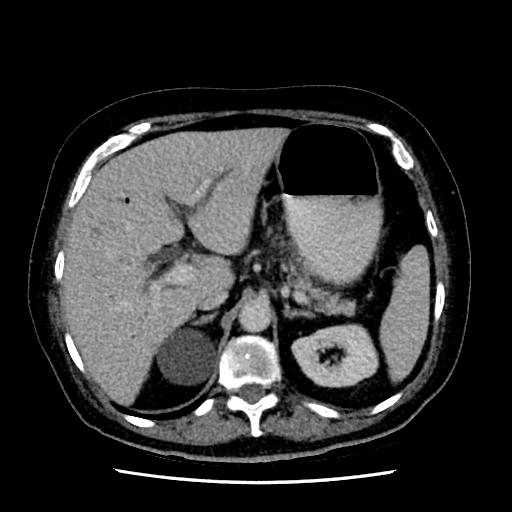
Picture 1: Contrast-enhanced CT, axial slice, soft-tissue window (W 300, L 70).
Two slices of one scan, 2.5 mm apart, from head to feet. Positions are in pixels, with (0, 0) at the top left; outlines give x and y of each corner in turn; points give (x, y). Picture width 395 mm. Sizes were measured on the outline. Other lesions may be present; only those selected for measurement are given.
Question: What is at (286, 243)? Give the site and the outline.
Answer: Outer part of the region outlined as the pancreatic duct; <outline>285 241 289 241 296 246 305 264 306 273 298 273 288 260 283 245</outline>.
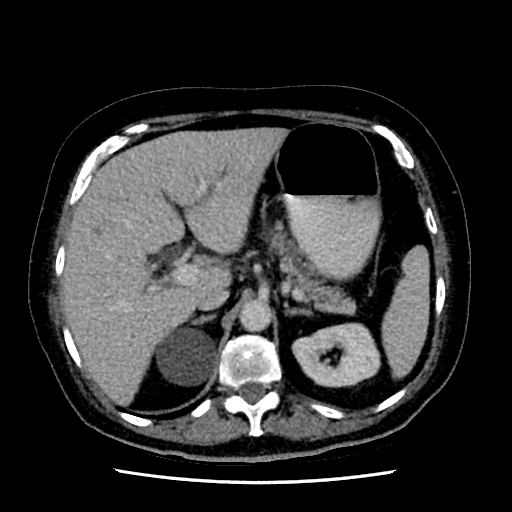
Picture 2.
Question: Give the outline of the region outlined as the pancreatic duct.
Answer: <outline>275 234 282 235 296 245 307 268 316 281 315 287 309 286 295 275 285 254 274 242</outline>.